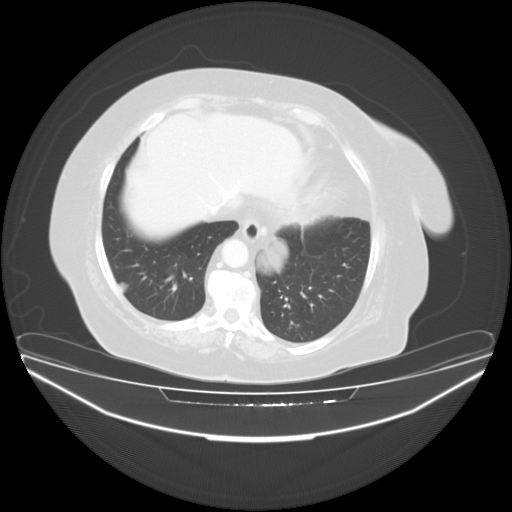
TECHNIQUE: Axial slice of a CT through the chest, lung window.
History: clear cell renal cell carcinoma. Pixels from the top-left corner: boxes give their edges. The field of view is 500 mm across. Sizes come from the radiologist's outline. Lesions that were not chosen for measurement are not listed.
FINDINGS: Right lung metastasis: 10 mm in long axis; box (left=119, top=282, right=126, bottom=291).